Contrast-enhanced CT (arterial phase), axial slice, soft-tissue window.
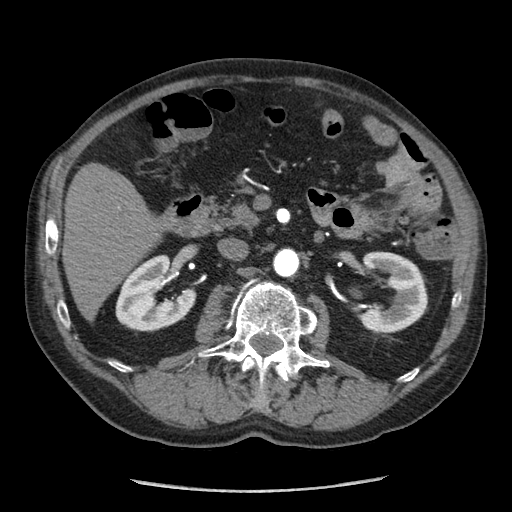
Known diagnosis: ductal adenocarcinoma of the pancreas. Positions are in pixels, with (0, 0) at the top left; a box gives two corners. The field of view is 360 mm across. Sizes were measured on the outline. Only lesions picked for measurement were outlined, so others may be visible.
FINDINGS: A mass in the pancreas is seen (22 × 13 mm); box x1=233 y1=203 x2=258 y2=229.